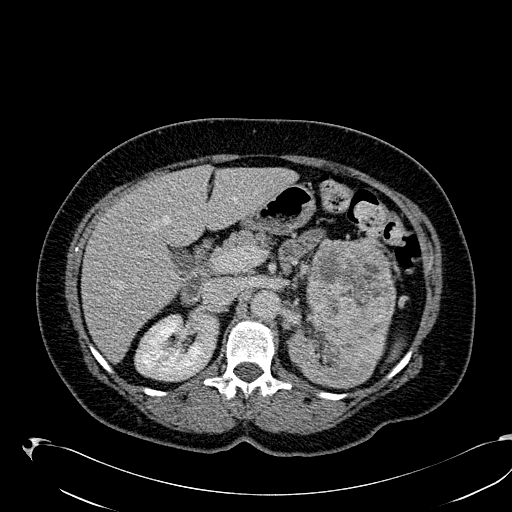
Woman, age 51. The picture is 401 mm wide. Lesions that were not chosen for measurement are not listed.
- Mass in the left kidney: 105 × 69 mm
The mass in the left kidney proved to be clear cell RCC.
CT, axial slice, soft-tissue window.